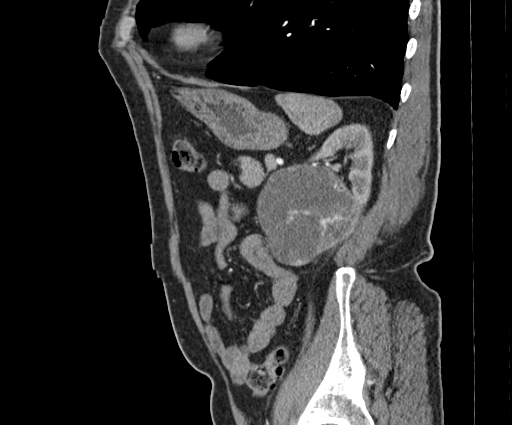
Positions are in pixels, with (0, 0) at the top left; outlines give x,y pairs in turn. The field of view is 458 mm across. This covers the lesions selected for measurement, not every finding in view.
Left renal mass: 9.5 cm in long axis, averaging 25 HU; outline (294,164,308,164,330,169,350,190,360,210,351,235,305,264,284,264,277,260,268,246,267,235,258,215,257,201,271,173).
Tissue diagnosis of the left renal mass: clear cell RCC.
Sagittal reformat of an arterial-phase CT, soft-tissue window (W 400, L 40).